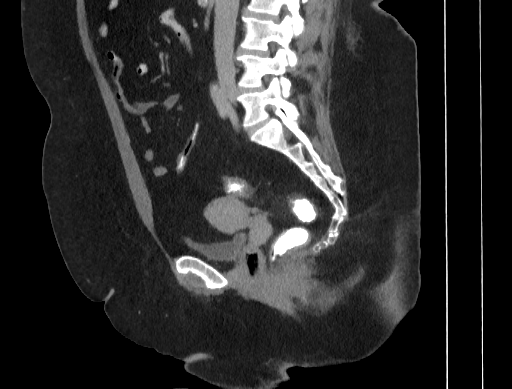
Sagittal reformat of a venous-phase CT, soft-tissue window (W 400, L 50).
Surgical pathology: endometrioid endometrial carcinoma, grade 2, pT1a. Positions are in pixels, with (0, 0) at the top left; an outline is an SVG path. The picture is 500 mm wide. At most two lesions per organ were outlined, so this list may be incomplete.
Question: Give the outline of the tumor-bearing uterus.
Answer: Outline M221 197L233 198L248 207L250 217L266 215L271 229L267 239L259 248L261 251H243L250 234L248 227L242 228L235 233H226L208 222L203 212L207 203Z, 71 × 38 mm, about 65 HU.